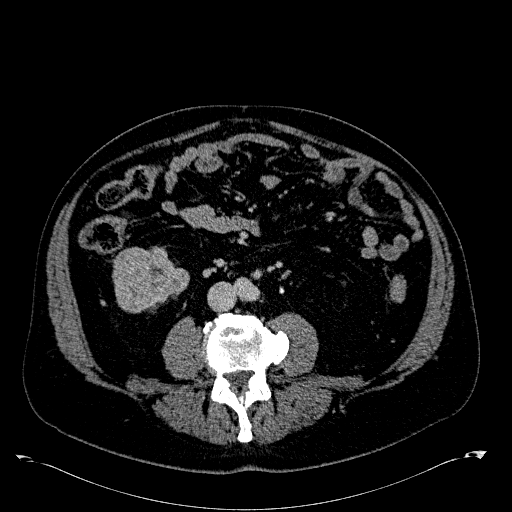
Picture 1: Axial slice of a delayed-phase CT, soft-tissue window.
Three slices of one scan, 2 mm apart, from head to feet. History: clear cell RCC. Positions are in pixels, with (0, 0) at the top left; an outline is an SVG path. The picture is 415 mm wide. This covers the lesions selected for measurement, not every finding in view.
Right renal mass: 6.4 × 5.4 cm; outline M131 247L147 250L159 247L166 250L174 267L188 272L189 281L183 290L141 311L131 312L122 308L117 299L113 279L114 261L120 252Z.
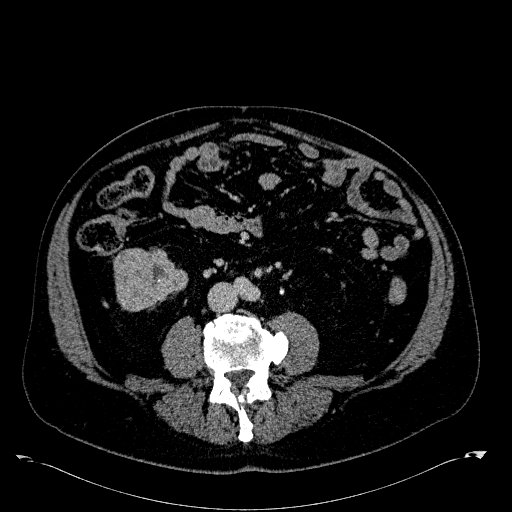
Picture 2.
Right renal mass: 6.2 × 5.3 cm; outline M131 248L160 249L174 266L187 274V284L181 290L169 293L151 306L131 311L123 307L118 298L114 277L115 259L121 252Z.
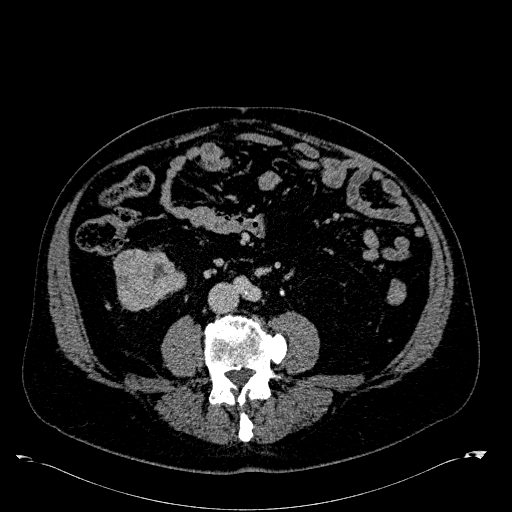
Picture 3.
The picture shows a right renal mass, 6.0 × 5.0 cm; outline M129 249L161 252L167 255L176 269L184 274L185 283L180 289L166 293L156 303L131 310L119 298L114 270L115 260L119 253Z.